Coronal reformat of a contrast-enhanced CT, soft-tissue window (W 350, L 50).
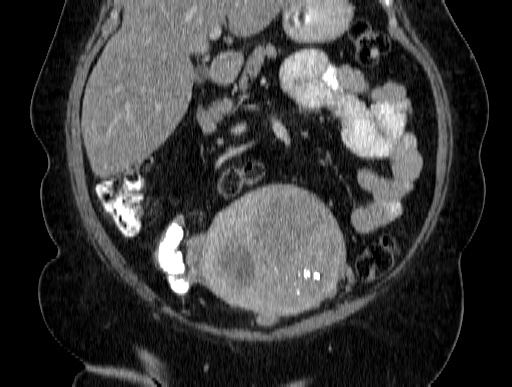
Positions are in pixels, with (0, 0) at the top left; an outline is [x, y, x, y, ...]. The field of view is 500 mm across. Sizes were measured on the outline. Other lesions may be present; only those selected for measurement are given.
- Uterus (wall and tumor together): 146 mm in long axis, about 70 HU; outline [267, 184, 292, 184, 317, 197, 328, 209, 344, 243, 346, 257, 331, 294, 324, 295, 318, 306, 312, 307, 296, 315, 281, 315, 274, 324, 263, 325, 257, 321, 257, 314, 252, 311, 234, 306, 210, 290, 198, 272, 201, 243, 217, 213, 235, 200]
Tissue diagnosis of the tumor in the uterus: endometrioid endometrial carcinoma.